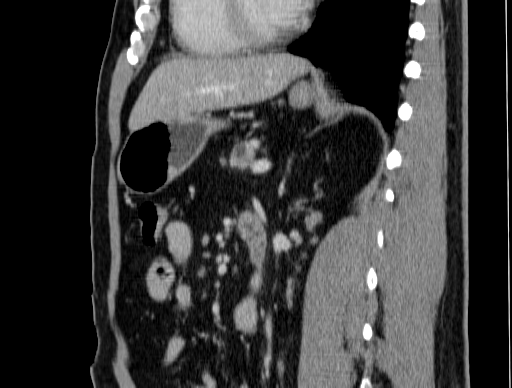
Contrast-enhanced CT, sagittal reformat, soft-tissue window (W 350, L 50).
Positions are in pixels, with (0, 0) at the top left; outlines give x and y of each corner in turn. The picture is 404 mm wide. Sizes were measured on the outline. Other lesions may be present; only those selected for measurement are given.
Selected for measurement:
- Pancreatic body mass: 2.0 × 1.8 cm, mean 45 HU; <outline>231 146 246 146 253 152 254 155 247 166 235 166 232 157</outline>
The pancreatic body mass proved to be pancreatic ductal adenocarcinoma.